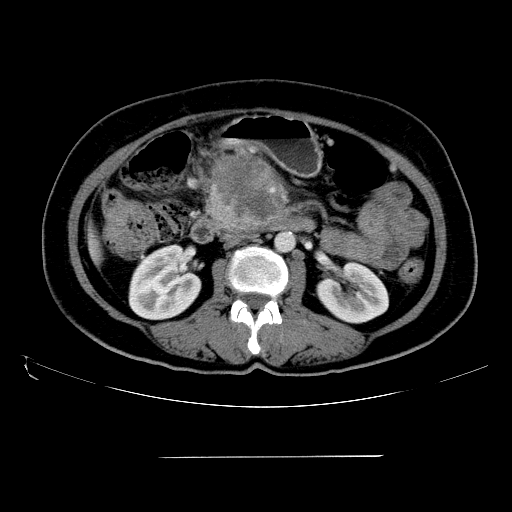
Axial slice of a contrast-enhanced CT, soft-tissue window, mean of 3 thin slices.
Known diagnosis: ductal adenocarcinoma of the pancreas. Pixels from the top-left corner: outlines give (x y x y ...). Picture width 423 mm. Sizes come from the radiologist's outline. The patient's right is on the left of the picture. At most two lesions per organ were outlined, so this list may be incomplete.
Selected for measurement:
- Tumor in the head of the pancreas: 7.0 × 6.3 cm; outline (241 151 267 163 284 187 287 197 283 212 252 229 230 227 212 218 206 209 212 167 219 156)